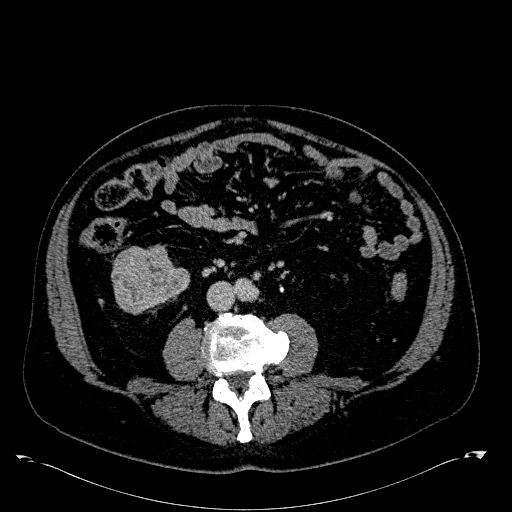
Axial slice of a delayed-phase CT, soft-tissue window.
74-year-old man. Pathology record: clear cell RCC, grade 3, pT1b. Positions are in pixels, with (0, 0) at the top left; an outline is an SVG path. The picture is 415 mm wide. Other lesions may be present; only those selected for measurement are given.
- Mass in the right kidney: 64 × 55 mm; outline M158 244L163 247L175 268L181 267L189 273L188 284L178 293L137 314L127 312L119 306L111 277L115 258L132 246L144 248Z